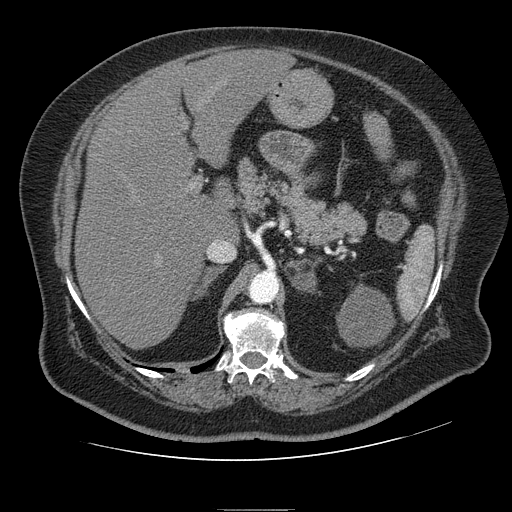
Picture 1: Axial slice of a contrast-enhanced CT, soft-tissue window (W 400, L 40).
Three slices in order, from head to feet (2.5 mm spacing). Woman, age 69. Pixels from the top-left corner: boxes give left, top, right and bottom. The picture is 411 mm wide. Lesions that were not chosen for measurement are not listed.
FINDINGS:
1. The picture shows a mass in the left adrenal gland, 3.3 × 2.5 cm; <box>285 259 317 294</box>.
2. Left renal mass: 5.0 × 4.6 cm; <box>338 286 393 347</box>.
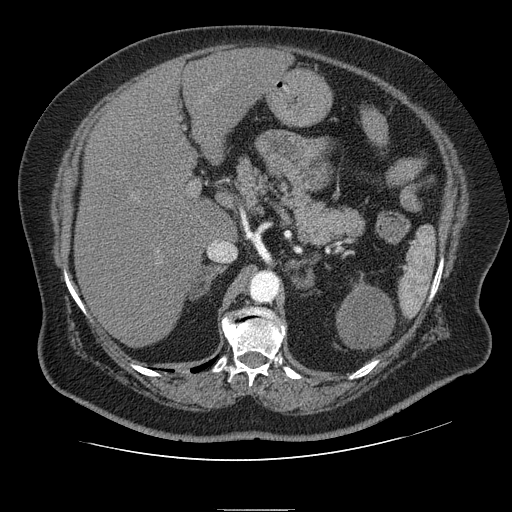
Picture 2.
FINDINGS:
1. Mass in the left adrenal gland: 2.9 × 2.5 cm; <box>285 259 313 290</box>.
2. Left renal mass: 5.3 × 4.7 cm; <box>336 284 394 348</box>.
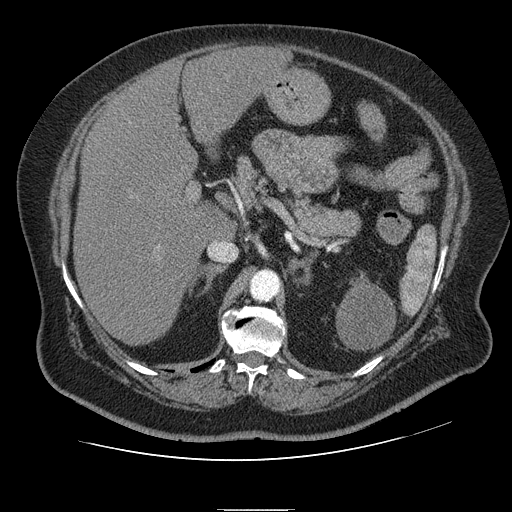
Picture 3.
FINDINGS:
1. A mass in the left adrenal gland is seen (2.6 × 1.9 cm); <box>286 258 311 287</box>.
2. A left renal mass is seen (5.6 cm in long axis); <box>335 284 395 350</box>.